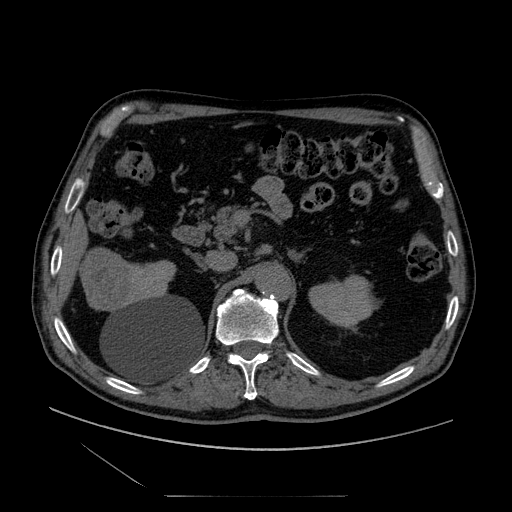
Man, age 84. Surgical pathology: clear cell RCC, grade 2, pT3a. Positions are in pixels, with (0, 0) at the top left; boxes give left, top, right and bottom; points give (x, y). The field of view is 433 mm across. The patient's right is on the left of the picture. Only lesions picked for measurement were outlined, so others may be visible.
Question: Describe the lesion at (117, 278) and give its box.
Answer: Mass in the right kidney, 55 mm in long axis; <box>79 247 133 310</box>.
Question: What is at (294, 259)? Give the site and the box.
Answer: Outer part of the lesion in the left adrenal gland, 10 × 6 mm; <box>292 253 299 263</box>.
Axial slice of a contrast-enhanced CT (delayed phase), soft-tissue window (W 450, L 110).